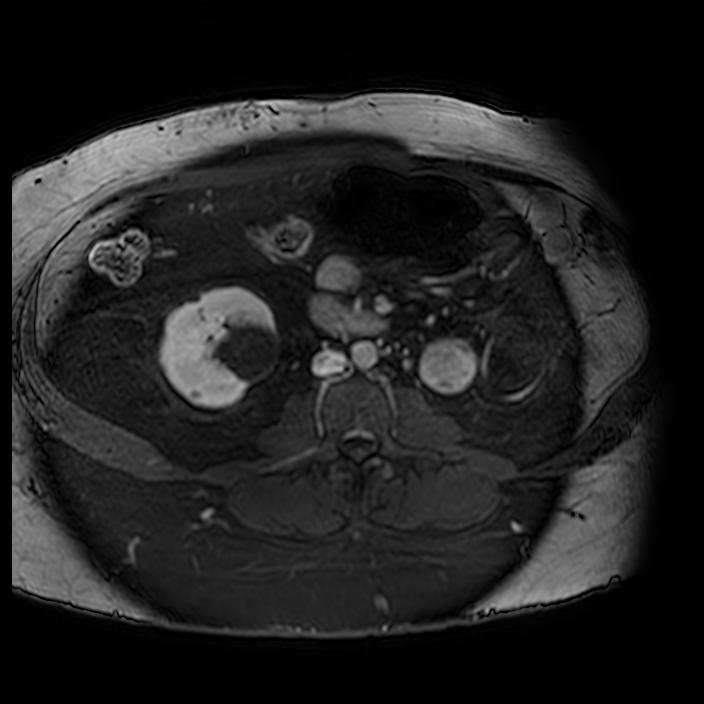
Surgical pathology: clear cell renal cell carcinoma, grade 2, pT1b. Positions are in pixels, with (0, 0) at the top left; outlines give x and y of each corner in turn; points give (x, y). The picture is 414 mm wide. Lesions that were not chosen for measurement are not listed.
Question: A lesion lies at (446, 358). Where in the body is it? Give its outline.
Answer: Tumor in the left kidney, 35 mm in long axis; <outline>443 339 456 339 465 342 475 356 475 371 471 380 463 389 453 393 443 393 432 389 423 382 419 371 419 362 425 351 434 342</outline>.
Axial slice of a post-contrast fat-suppressed T1-weighted MRI.